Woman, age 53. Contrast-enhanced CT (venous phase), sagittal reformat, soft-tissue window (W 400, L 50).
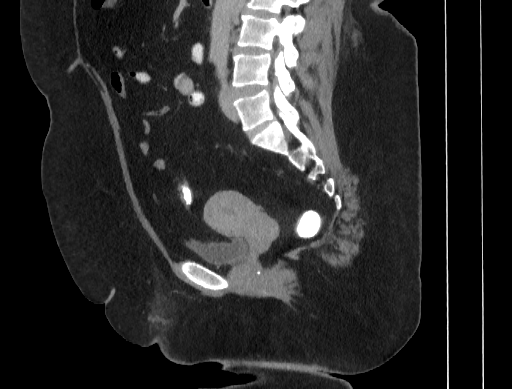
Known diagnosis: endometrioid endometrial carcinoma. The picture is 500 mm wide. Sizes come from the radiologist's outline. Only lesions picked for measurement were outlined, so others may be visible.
FINDINGS: Tumor-bearing uterus: 7.7 × 4.5 cm, averaging 65 HU.